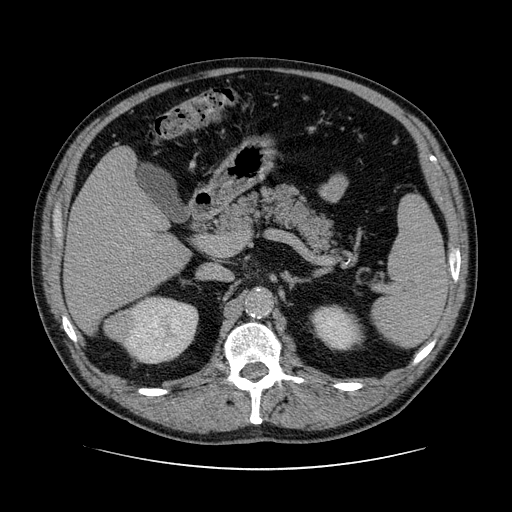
Picture 1: Delayed-phase CT, axial slice, soft-tissue window (W 350, L 50).
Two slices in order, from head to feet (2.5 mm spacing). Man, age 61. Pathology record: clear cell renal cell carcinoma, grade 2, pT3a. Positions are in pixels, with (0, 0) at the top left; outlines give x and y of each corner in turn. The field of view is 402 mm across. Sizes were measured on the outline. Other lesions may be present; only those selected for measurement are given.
FINDINGS: Right renal mass: 27 × 22 mm, mean 80 HU; <outline>121 311 130 312 134 318 134 328 131 334 127 339 122 340 114 340 109 338 104 330 103 325 105 319</outline>.
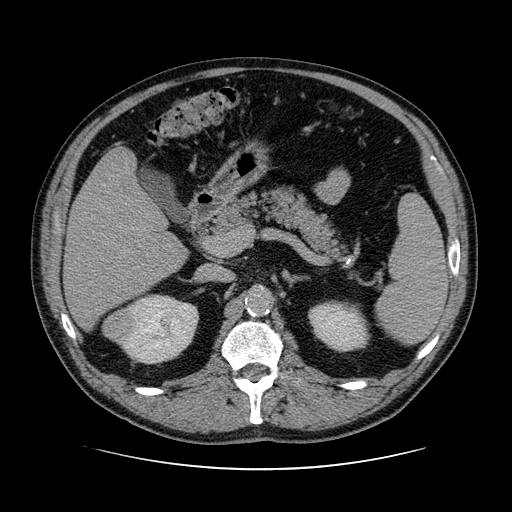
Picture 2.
FINDINGS: Right renal mass: 29 mm in long axis, about 75 HU; <outline>118 310 130 311 134 315 135 319 135 327 131 336 121 341 113 341 106 338 102 330 102 325 104 319 110 314</outline>.